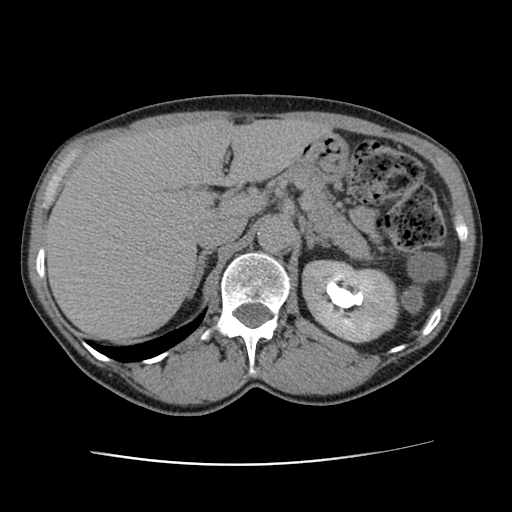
Contrast-enhanced CT (delayed phase), axial slice, soft-tissue window (W 400, L 50).
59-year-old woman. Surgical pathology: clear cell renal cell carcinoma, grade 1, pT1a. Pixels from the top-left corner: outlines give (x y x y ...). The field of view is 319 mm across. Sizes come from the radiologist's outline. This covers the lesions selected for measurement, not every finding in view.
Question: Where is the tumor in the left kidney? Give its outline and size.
Answer: Outline (417 251 441 255 447 264 446 274 442 279 424 285 421 309 414 313 409 312 400 300 401 292 414 283 406 268 408 256), 4.1 × 2.6 cm, about 25 HU.